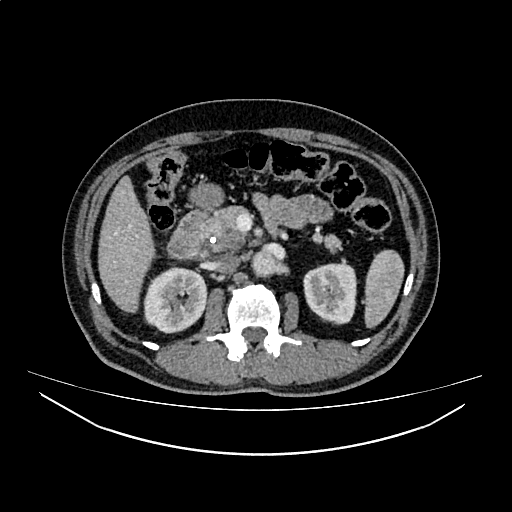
Picture 1: Contrast-enhanced CT, axial slice, soft-tissue window.
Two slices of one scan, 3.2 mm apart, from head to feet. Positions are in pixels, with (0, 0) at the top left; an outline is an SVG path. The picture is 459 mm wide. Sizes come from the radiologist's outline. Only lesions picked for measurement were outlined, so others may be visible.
[{"finding": "tumor in the head of the pancreas", "details": "25 × 22 mm", "outline": "M225 227H232L240 230L242 236V246L237 249H222L217 243L218 231Z"}]
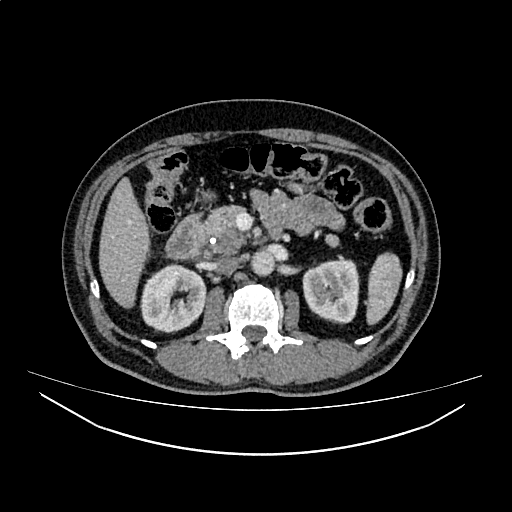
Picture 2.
[{"finding": "tumor in the head of the pancreas", "details": "25 mm in long axis", "outline": "M224 229H234L238 231L240 236L241 244L238 250L234 253L223 254L219 253L216 248L217 236Z"}]
The tumor in the head of the pancreas proved to be ductal adenocarcinoma of the pancreas.